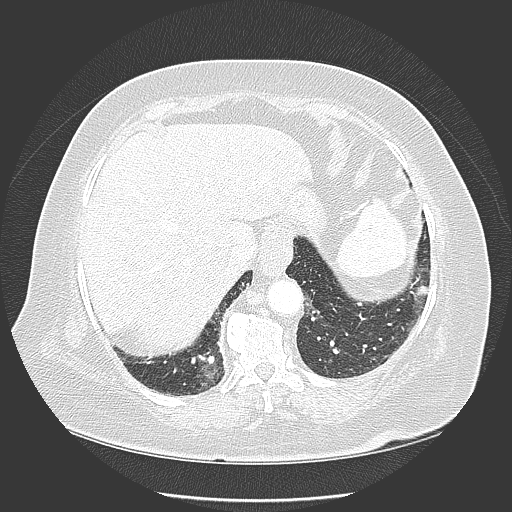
Picture 1: Axial slice of a CT, lung window (W 1500, L −600).
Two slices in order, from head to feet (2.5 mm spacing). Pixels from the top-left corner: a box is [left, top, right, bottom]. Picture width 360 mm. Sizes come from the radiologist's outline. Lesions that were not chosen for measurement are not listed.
- Left pulmonary lesion: 0.8 cm in long axis; box [417, 285, 427, 295]
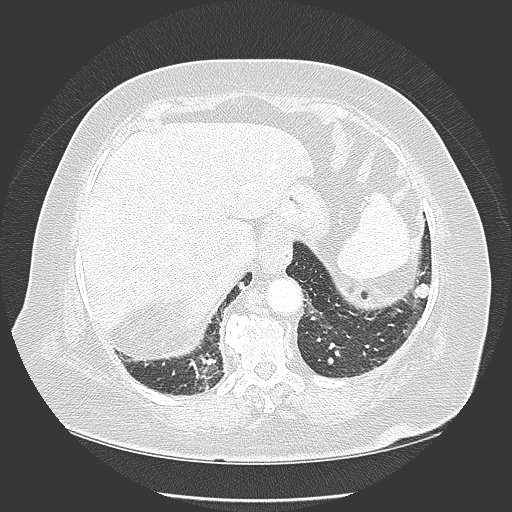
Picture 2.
- Left pulmonary lesion: 1.1 × 1.0 cm; box [415, 283, 429, 298]